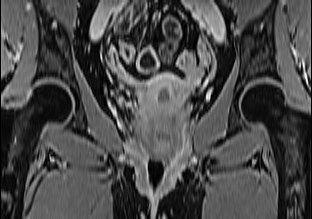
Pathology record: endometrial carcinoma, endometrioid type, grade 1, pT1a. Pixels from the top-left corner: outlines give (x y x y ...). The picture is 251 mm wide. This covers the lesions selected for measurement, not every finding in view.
FINDINGS: The tumor-bearing uterus is seen (47 × 36 mm); outline (170 72 190 82 179 109 169 118 145 118 139 111 145 102 140 96 141 90 134 86 135 82 145 82 153 75).
Coronal reformat of a post-contrast fat-suppressed T1-weighted MRI.